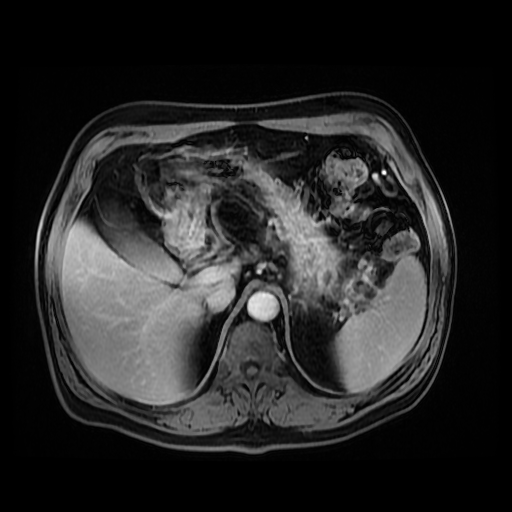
Picture 1: Post-contrast T1-weighted MRI, axial slice.
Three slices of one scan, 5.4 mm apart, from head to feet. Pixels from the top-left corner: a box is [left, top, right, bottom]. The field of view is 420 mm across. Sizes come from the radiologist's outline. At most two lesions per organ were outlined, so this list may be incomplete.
[{"finding": "tumor in the pancreas", "details": "2.1 cm in long axis", "box": "[353, 280, 375, 296]"}]
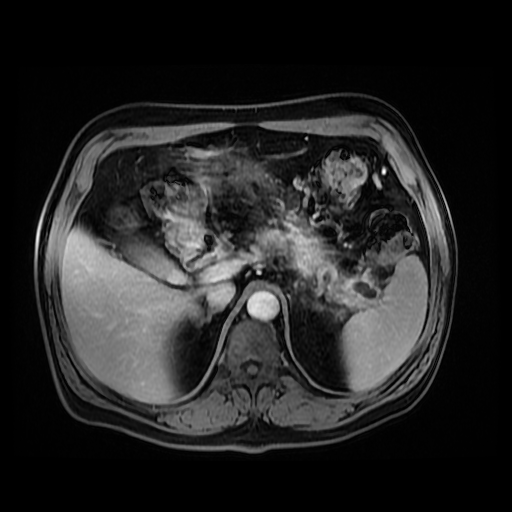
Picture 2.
[{"finding": "tumor in the pancreas", "details": "2.1 × 1.0 cm", "box": "[353, 280, 376, 297]"}]
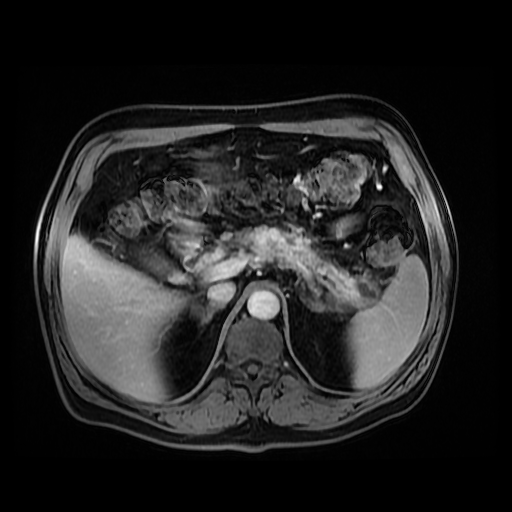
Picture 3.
[{"finding": "tumor in the pancreas", "details": "1.9 cm in long axis", "box": "[357, 282, 375, 298]"}]